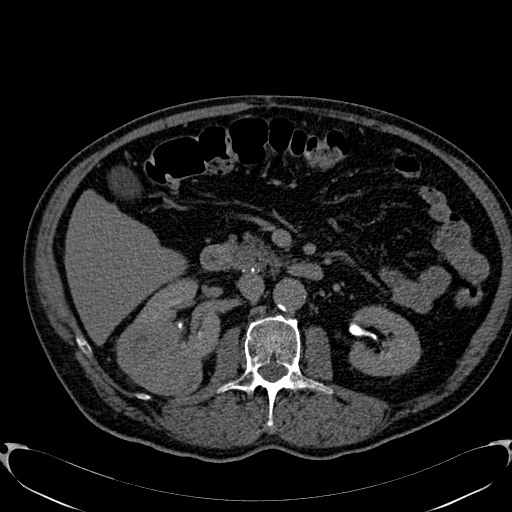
Picture 1: Delayed-phase CT, axial slice, soft-tissue window (W 450, L 110), mean of 3 thin slices.
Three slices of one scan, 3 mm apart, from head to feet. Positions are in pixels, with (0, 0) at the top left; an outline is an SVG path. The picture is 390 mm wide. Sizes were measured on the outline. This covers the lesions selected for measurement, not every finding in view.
- Right renal mass: 71 × 52 mm, averaging 60 HU; outline M152 318L173 324L184 342L195 349L199 360L201 377L195 390L186 395L172 396L151 390L136 381L124 371L118 361L117 343L120 334L140 319Z
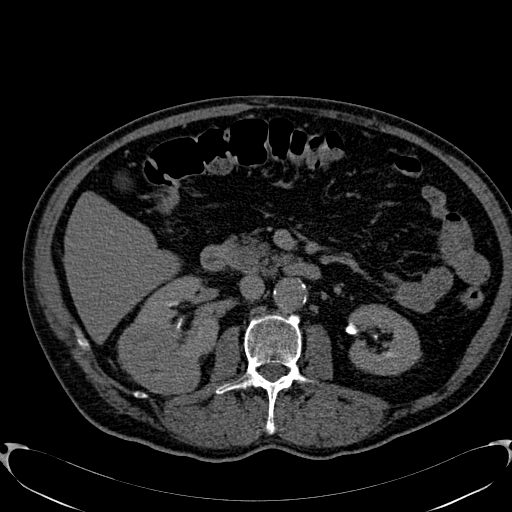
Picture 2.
- Right renal mass: 68 mm in long axis, about 60 HU; outline M146 322L168 327L179 343L194 352L198 365L195 386L181 394L157 392L146 387L129 373L120 357L118 344L122 334L129 328Z
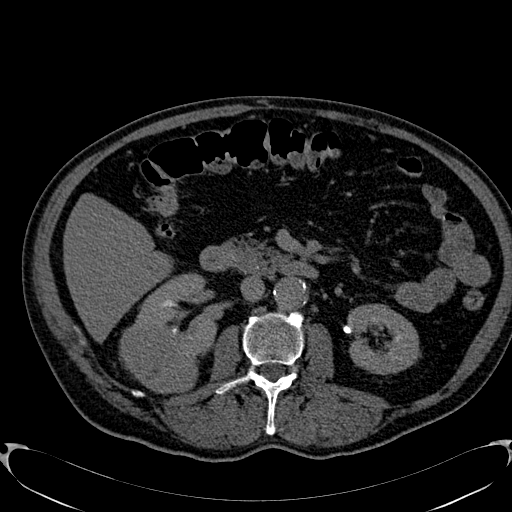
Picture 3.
- Right renal mass: 66 mm in long axis, averaging 60 HU; outline M152 322L180 335L188 342L196 364V377L192 386L182 392L171 393L156 390L138 380L121 354L120 344L124 332L139 323Z